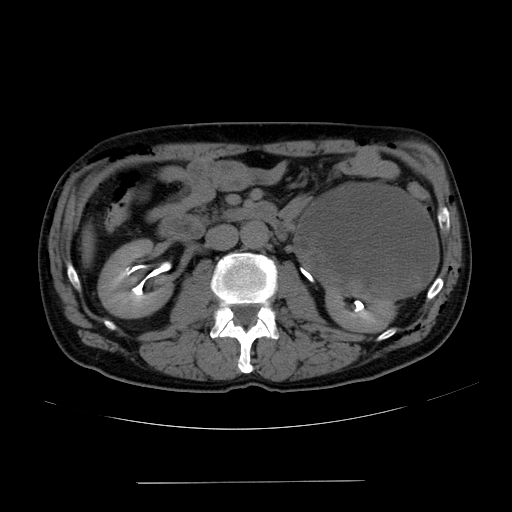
Contrast-enhanced CT, axial slice, soft-tissue window (W 400, L 90).
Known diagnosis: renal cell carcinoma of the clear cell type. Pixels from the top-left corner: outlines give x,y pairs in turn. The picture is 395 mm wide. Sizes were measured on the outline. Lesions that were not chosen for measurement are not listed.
A mass in the left kidney is seen (11.3 cm in long axis, mean 30 HU); outline (346,183,382,183,398,188,418,201,433,225,438,248,434,275,419,292,395,299,364,298,335,290,311,276,297,256,294,246,295,232,304,212,320,196).